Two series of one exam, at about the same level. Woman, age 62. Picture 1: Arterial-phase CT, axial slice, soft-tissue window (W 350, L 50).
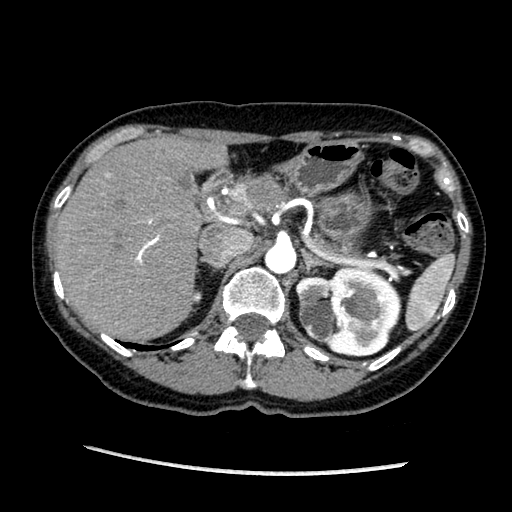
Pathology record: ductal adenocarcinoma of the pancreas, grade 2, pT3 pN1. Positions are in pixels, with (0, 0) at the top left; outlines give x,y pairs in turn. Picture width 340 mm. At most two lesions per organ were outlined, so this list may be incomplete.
- Mass in the body of the pancreas: 27 mm in long axis, mean 70 HU; outline (268,178,283,186,286,196,280,204,266,207,250,199,247,186,249,181,254,179)
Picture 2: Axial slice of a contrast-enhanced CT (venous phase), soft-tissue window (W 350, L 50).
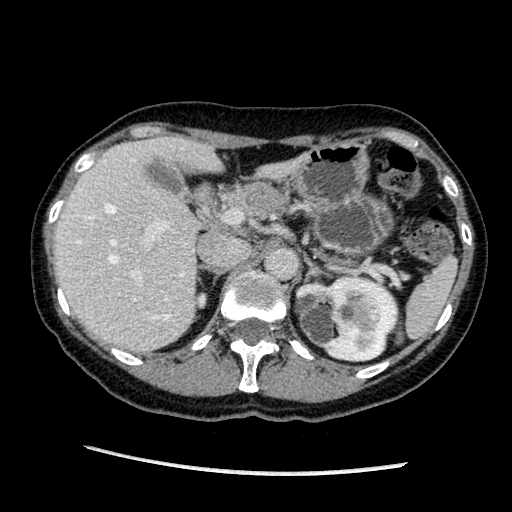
- Mass in the body of the pancreas: 30 × 17 mm, averaging 80 HU; outline (264,182,283,192,288,198,289,204,284,209,276,212,267,212,250,205,247,201,246,191,251,184)
The mass in the body of the pancreas measures 70 HU on picture 1 (arterial phase) and 80 HU on picture 2 (venous phase).